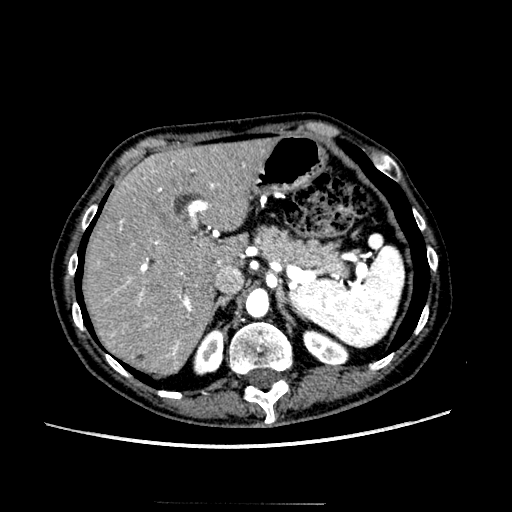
Picture 1: Axial slice of a contrast-enhanced CT, soft-tissue window.
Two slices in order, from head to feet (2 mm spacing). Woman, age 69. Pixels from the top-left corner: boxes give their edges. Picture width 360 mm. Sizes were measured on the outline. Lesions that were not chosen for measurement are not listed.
- Hepatic lesion: 9 × 8 mm; box (left=135, top=353, right=146, bottom=363)
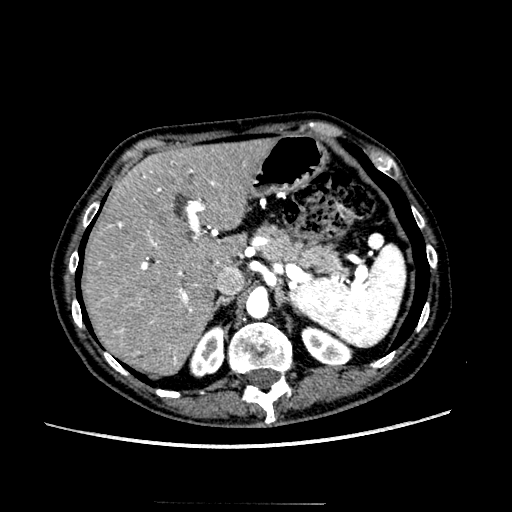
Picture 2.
- Hepatic lesion: 7 × 6 mm; box (left=136, top=353, right=145, bottom=361)